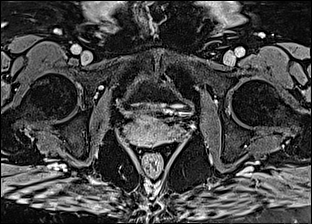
Axial slice of a post-contrast fat-suppressed T1-weighted MRI.
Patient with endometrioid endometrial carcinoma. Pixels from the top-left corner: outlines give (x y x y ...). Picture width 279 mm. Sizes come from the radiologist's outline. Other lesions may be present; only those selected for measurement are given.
[{"finding": "outer part of the uterus", "details": "4.8 × 2.8 cm", "outline": "(146 114 167 123 173 128 175 136 174 140 151 147 131 143 122 132 125 124)"}]